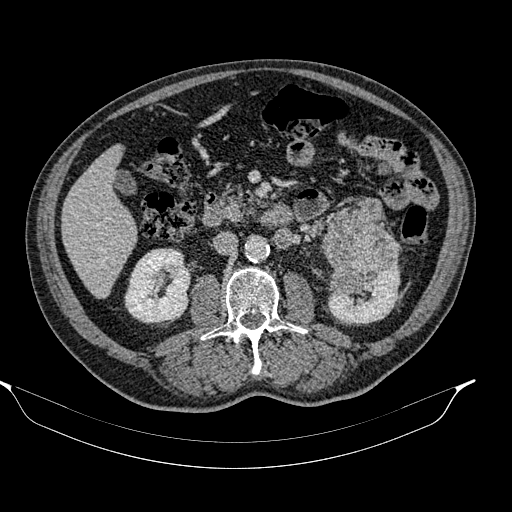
TECHNIQUE: Axial slice of a venous-phase CT, soft-tissue window.
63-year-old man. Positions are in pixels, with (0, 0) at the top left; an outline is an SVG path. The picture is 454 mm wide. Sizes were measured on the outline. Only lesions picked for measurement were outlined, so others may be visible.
FINDINGS:
1. The picture shows a retroperitoneal lymph node, 16 mm in short axis; outline M284 228L291 233V241L288 247L283 248L276 245L274 238L275 232L279 229Z.
2. Left renal mass: 90 mm in long axis; outline M368 197L377 198L382 204L389 231L397 244V260L390 267L366 275L360 291H337L331 283L333 269L324 253V235L339 210Z.
IMPRESSION: Pathology of the left renal mass: clear cell RCC.